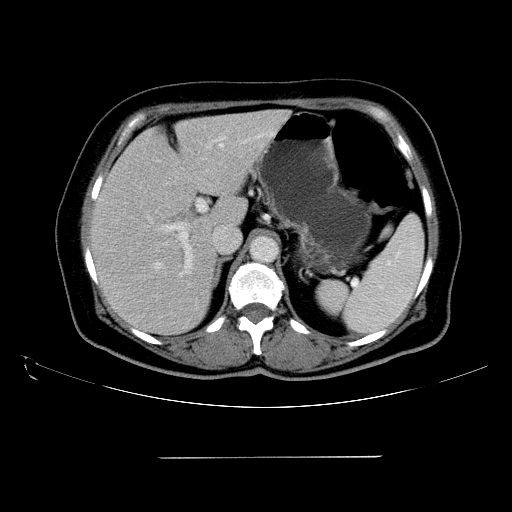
Picture 1: Axial slice of a contrast-enhanced CT, soft-tissue window, mean of 3 thin slices.
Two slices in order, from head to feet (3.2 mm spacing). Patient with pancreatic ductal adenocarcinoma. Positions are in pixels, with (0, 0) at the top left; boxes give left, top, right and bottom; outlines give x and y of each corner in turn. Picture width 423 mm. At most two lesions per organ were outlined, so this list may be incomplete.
Measured lesion:
- Lesion in the liver: 15 × 8 mm; <outline>160 126 164 127 166 140 157 133 155 127</outline>
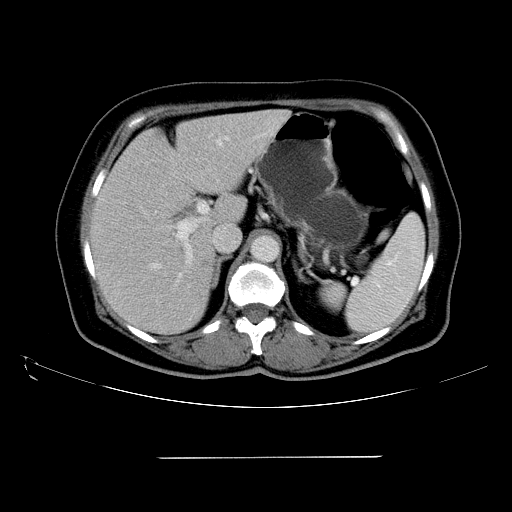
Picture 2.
- Outer part of the lesion in the liver: 9 × 3 mm; <box>157 128 164 136</box>